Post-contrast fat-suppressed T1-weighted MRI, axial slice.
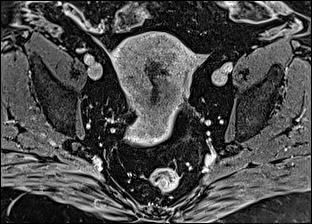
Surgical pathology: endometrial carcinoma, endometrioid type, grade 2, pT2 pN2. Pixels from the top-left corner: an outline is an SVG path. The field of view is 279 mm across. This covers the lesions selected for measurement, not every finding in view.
- Tumor-bearing uterus: 107 × 75 mm; outline M148 32H166L175 36L197 56V67L189 84V97L177 112L169 136L152 145H129L124 134L126 127L136 120L138 115L128 104L112 64L111 54L114 47L126 38Z